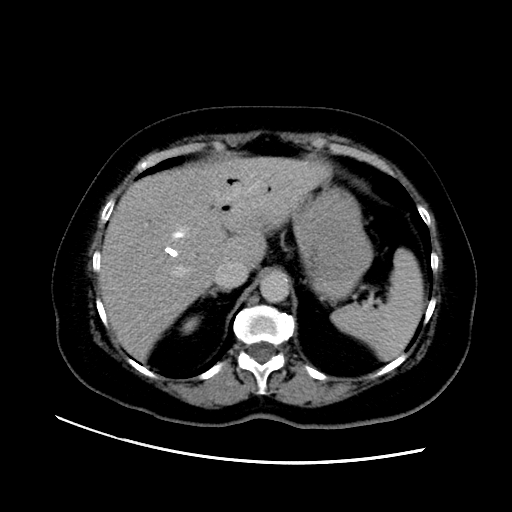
Picture 1: Contrast-enhanced CT, axial slice, soft-tissue window (W 300, L 70).
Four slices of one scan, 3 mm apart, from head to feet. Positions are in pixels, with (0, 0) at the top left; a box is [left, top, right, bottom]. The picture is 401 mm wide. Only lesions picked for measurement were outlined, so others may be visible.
Selected for measurement: The picture shows the edge of the peripancreatic lymph node, 24 × 14 mm; box [246, 212, 274, 232].
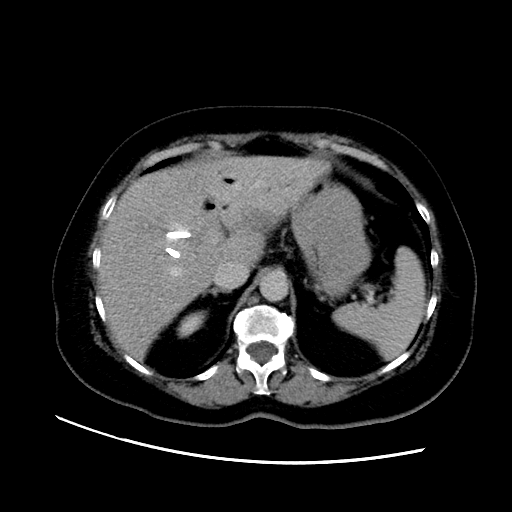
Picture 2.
Peripancreatic lymph node: 20 mm in short axis; box [242, 207, 276, 234].
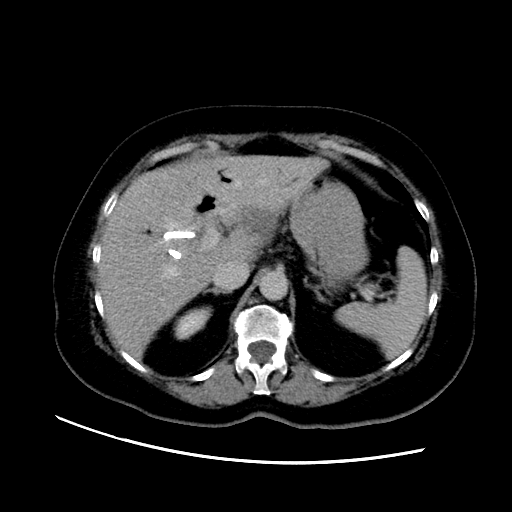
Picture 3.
Peripancreatic lymph node: 27 mm in short axis; box [239, 203, 277, 242].
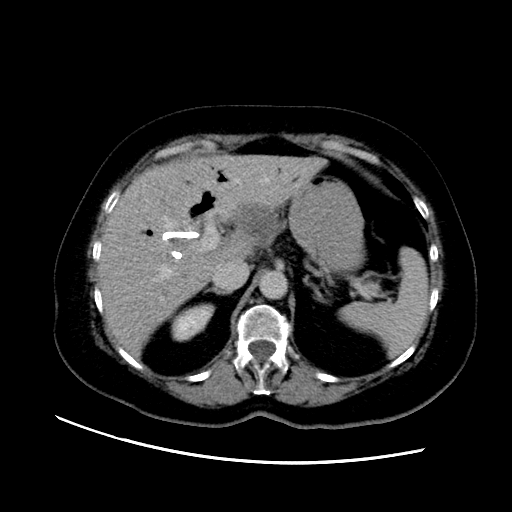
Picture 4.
Peripancreatic lymph node: 32 mm in short axis; box [235, 199, 278, 246].